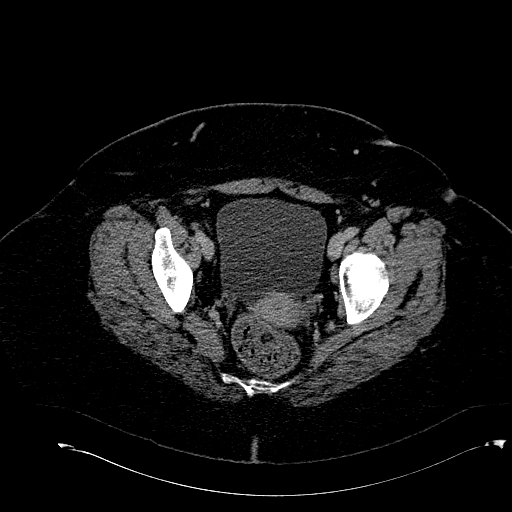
Picture 1: Axial slice of a CT, soft-tissue window (W 300, L 70).
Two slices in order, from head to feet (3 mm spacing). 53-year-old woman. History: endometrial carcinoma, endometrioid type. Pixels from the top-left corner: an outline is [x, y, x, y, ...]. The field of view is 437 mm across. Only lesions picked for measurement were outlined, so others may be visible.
FINDINGS: The picture shows the outlined region in the uterus, 21 mm in long axis, about 60 HU; outline [273, 300, 285, 300, 289, 303, 289, 307, 285, 315, 282, 317, 273, 317, 270, 316, 266, 310, 266, 304, 268, 301].
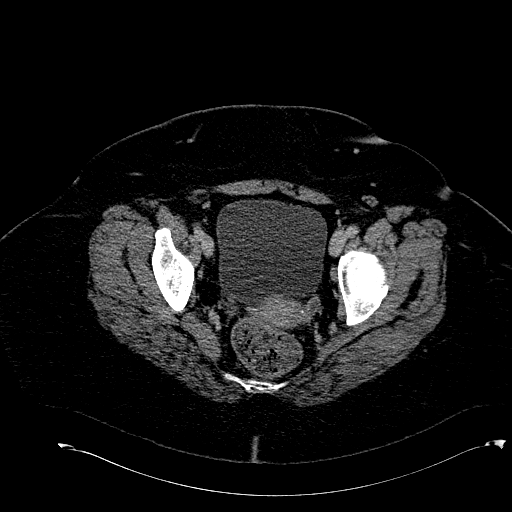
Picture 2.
FINDINGS: Outlined region in the uterus: 20 × 15 mm, mean 55 HU; outline [275, 305, 284, 305, 289, 307, 292, 313, 290, 319, 278, 322, 271, 319, 269, 310, 270, 307].